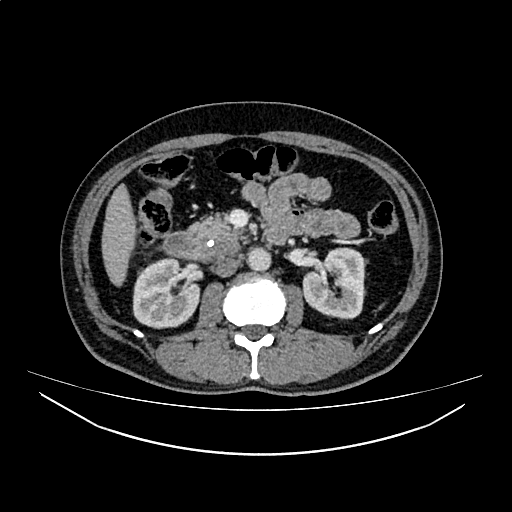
Contrast-enhanced CT, axial slice, soft-tissue window (W 350, L 50).
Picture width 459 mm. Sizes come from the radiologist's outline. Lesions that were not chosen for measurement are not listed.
A tumor in the head of the pancreas is seen (24 × 20 mm, averaging 60 HU).
Tissue diagnosis of the tumor in the head of the pancreas: pancreatic ductal adenocarcinoma.